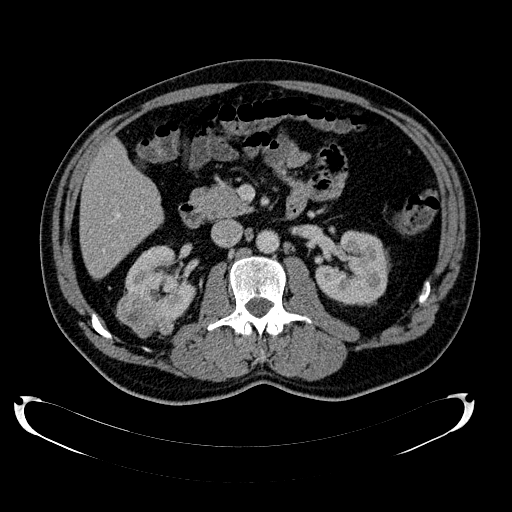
Picture 1: Axial slice of a venous-phase CT, soft-tissue window (W 360, L 60), mean of 3 thin slices.
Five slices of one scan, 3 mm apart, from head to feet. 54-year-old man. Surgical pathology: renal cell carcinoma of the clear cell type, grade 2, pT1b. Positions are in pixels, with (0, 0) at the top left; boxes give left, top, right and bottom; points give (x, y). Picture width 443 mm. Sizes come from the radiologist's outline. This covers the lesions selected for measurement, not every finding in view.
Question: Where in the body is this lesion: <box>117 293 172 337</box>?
Answer: Tumor in the right kidney, 5.3 cm in long axis, averaging 70 HU.
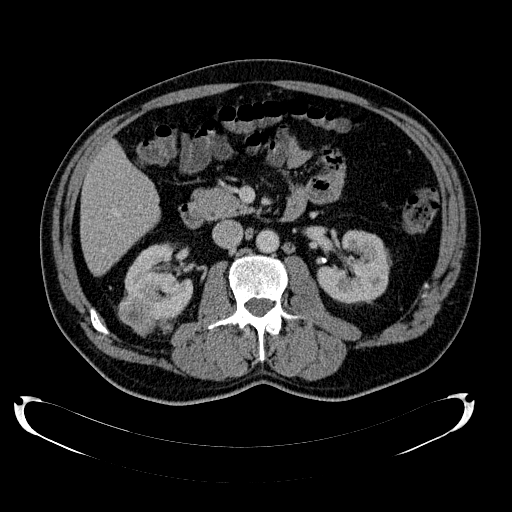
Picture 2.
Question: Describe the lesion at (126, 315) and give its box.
Answer: Tumor in the right kidney (part 1 of 2), 3.8 × 3.0 cm, averaging 65 HU; <box>118 294 154 335</box>.
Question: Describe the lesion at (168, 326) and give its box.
Answer: Tumor in the right kidney (part 2 of 2), 1.1 × 0.8 cm; <box>160 320 170 329</box>.
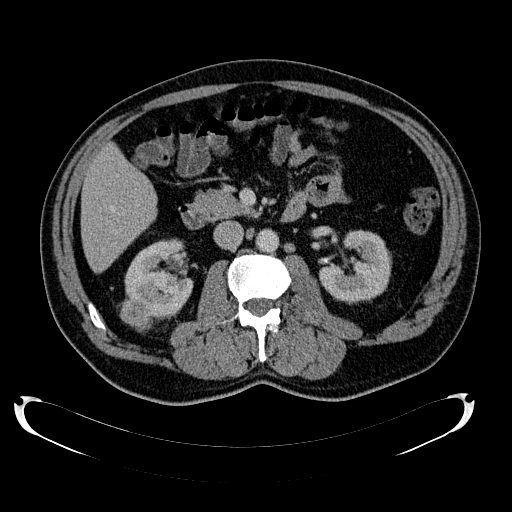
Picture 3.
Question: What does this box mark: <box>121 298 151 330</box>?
Answer: Edge of the tumor in the right kidney, 3.2 × 2.4 cm.
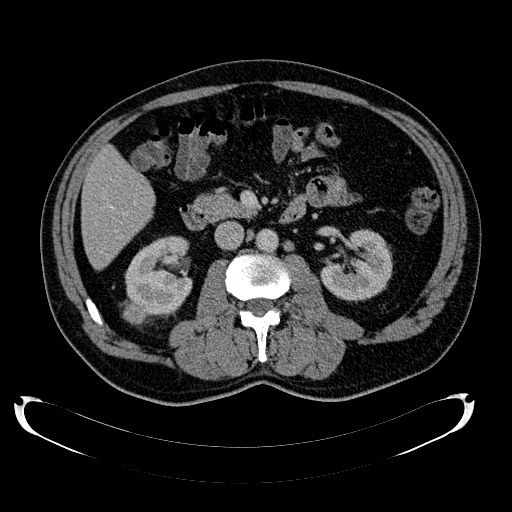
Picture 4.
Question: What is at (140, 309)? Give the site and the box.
Answer: Edge of the tumor in the right kidney, 2.1 cm in long axis; <box>123 303 146 324</box>.
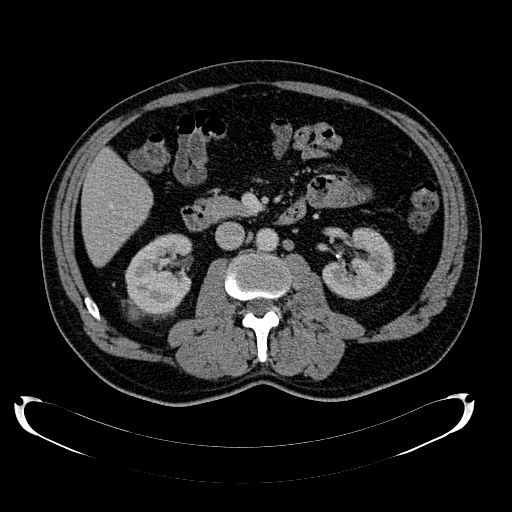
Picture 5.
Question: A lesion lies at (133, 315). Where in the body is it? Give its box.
Answer: Outer part of the tumor in the right kidney, 1.0 cm in long axis; <box>128 308 138 318</box>.